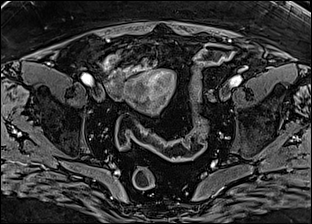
Picture 1: Fat-suppressed T1-weighted MRI, axial slice.
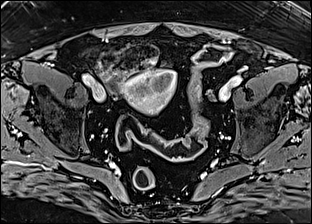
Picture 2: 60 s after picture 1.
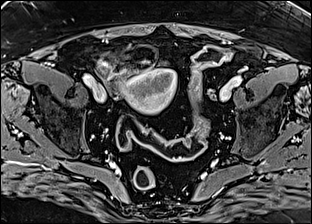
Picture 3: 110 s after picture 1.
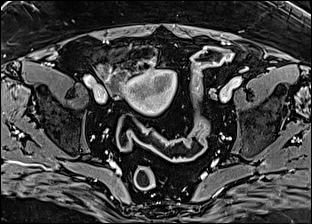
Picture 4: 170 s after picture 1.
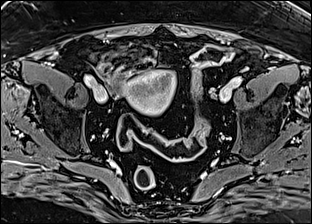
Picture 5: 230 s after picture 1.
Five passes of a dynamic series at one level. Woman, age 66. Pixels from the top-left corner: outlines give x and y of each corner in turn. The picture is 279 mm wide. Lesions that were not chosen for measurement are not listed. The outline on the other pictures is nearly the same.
[{"finding": "tumor-bearing uterus", "details": "5.0 × 4.0 cm", "outline": "<outline>159 70 174 71 176 75 176 90 168 107 160 114 148 115 133 108 123 92 124 83 138 75</outline>"}]
Signal of the tumor-bearing uterus, relative to picture 1: 1.4× on picture 2, 1.4× on picture 3, 1.4× on picture 4 and 1.4× on picture 5.
Pathology of the tumor in the uterus: endometrioid endometrial carcinoma.